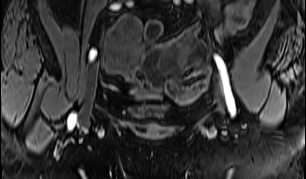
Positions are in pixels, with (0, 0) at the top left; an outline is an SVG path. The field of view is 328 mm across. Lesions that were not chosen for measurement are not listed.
The picture shows a mass in the right ovary, 71 mm in long axis; outline M132 13L142 23L139 42L143 55L135 70L108 74L101 62L103 39L119 15Z. The picture shows a mass in the left ovary, 79 × 41 mm; outline M187 39H202L207 45L208 56L205 62L190 67L181 77L167 76L163 85H152L139 72L138 67L147 55L144 52L148 50L180 47L186 44Z.
Coronal reformat of a post-contrast fat-suppressed T1-weighted MRI.